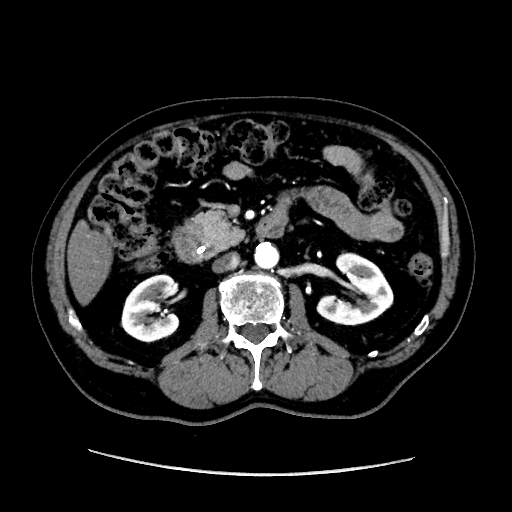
Arterial-phase CT, axial slice, soft-tissue window (W 300, L 70).
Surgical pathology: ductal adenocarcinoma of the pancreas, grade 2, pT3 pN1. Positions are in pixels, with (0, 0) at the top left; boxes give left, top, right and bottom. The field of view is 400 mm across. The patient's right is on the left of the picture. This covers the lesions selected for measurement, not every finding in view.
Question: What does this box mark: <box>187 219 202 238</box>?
Answer: Tumor in the head of the pancreas, 17 mm in long axis, averaging 90 HU.